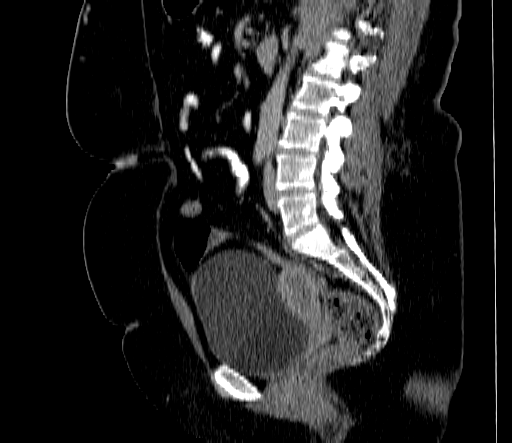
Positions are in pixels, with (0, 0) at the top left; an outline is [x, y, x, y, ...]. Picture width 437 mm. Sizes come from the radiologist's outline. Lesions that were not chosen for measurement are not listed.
The region outlined for the tumor in the uterus is seen (4.5 × 2.2 cm, about 45 HU); outline [284, 271, 297, 271, 309, 281, 311, 289, 310, 297, 314, 303, 313, 315, 303, 315, 295, 311, 293, 308, 290, 299, 284, 290, 282, 283].
Tissue diagnosis of the tumor in the uterus: endometrial carcinoma, endometrioid type.
Sagittal reformat of a CT, soft-tissue window (W 300, L 70).